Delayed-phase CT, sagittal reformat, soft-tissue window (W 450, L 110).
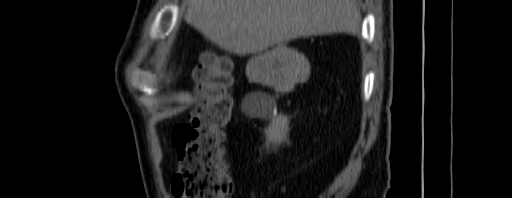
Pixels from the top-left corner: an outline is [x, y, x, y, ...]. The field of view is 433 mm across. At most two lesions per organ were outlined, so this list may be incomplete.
FINDINGS: The picture shows a tumor in the right kidney, 54 × 42 mm; outline [277, 44, 284, 44, 300, 51, 309, 64, 306, 81, 297, 82, 292, 90, 282, 94, 275, 93, 269, 85, 253, 81, 246, 72, 246, 65, 252, 56].
IMPRESSION: Pathology of the tumor in the right kidney: clear cell RCC.